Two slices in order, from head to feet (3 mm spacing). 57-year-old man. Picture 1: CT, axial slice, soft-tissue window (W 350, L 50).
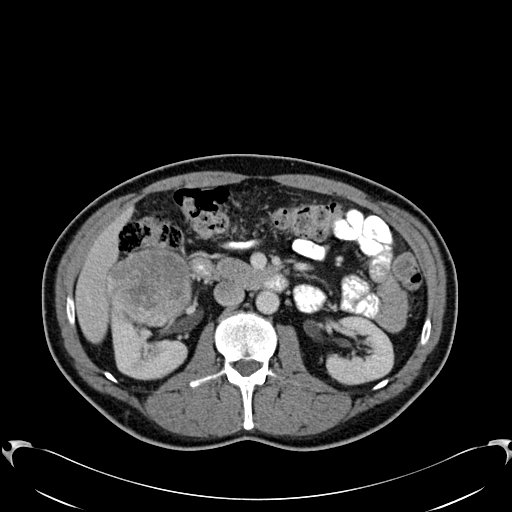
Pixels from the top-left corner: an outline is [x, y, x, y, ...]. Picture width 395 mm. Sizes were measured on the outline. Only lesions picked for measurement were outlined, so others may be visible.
A right renal mass is seen (66 × 61 mm, mean 60 HU); outline [162, 250, 174, 253, 184, 262, 189, 277, 189, 299, 174, 318, 156, 324, 135, 323, 124, 320, 114, 312, 107, 295, 107, 278, 113, 265, 132, 251].
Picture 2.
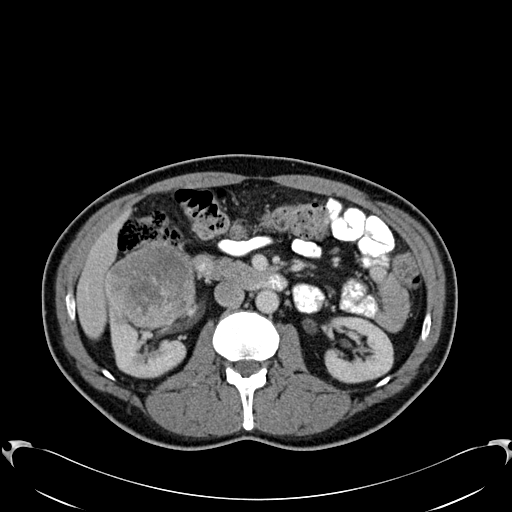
A right renal mass is seen (73 × 66 mm, mean 55 HU); outline [149, 242, 165, 242, 178, 247, 192, 264, 197, 276, 196, 298, 184, 316, 169, 324, 145, 327, 128, 322, 109, 306, 105, 295, 106, 278, 118, 259, 136, 246].
Pathology of the right renal mass: clear cell renal cell carcinoma.